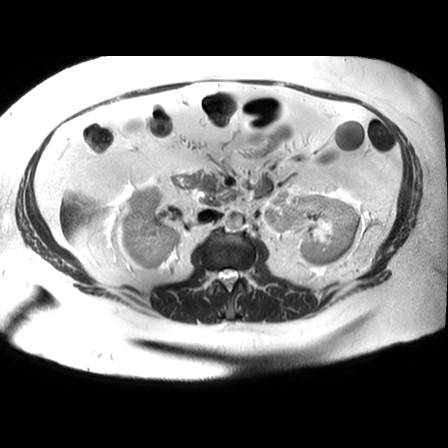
Picture 1: Axial slice of a T2-weighted MRI.
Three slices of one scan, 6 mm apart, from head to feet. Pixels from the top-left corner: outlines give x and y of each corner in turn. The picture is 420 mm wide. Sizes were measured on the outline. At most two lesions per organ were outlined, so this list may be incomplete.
Measured lesion:
- Left renal mass: 46 mm in long axis; <outline>281 190 291 190 297 192 303 199 306 206 306 216 303 228 298 233 288 236 279 236 271 233 263 227 260 218 260 207 264 198</outline>
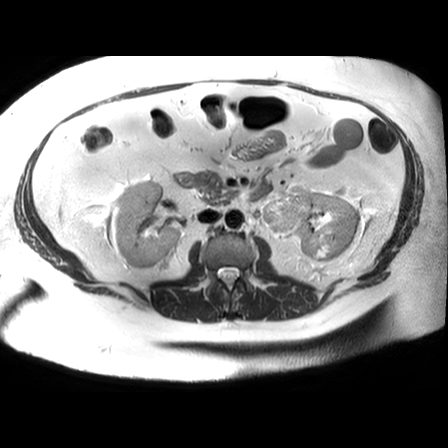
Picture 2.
- Left renal mass: 54 × 44 mm; <outline>295 184 302 187 308 194 307 219 302 229 290 237 276 238 264 226 264 201 273 189</outline>
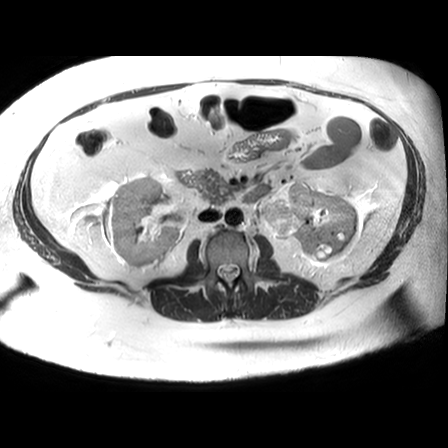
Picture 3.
- Left renal mass: 58 mm in long axis; <outline>291 182 302 183 308 186 312 195 312 205 306 221 297 233 290 236 277 238 264 230 260 218 260 205 263 198 281 185</outline>
Pathology of the left renal mass: renal cell carcinoma of the clear cell type.